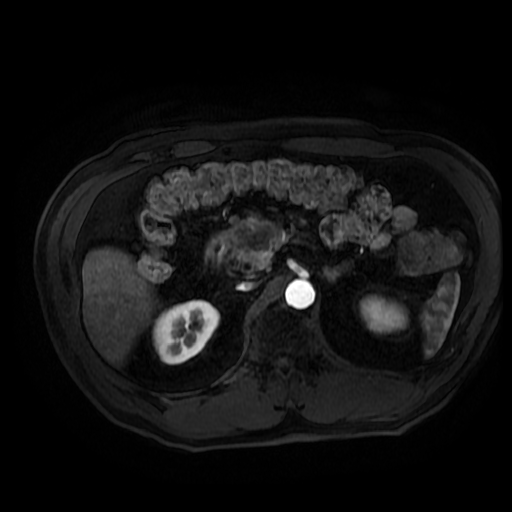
Picture 1: Axial slice of a post-contrast fat-suppressed T1-weighted MRI.
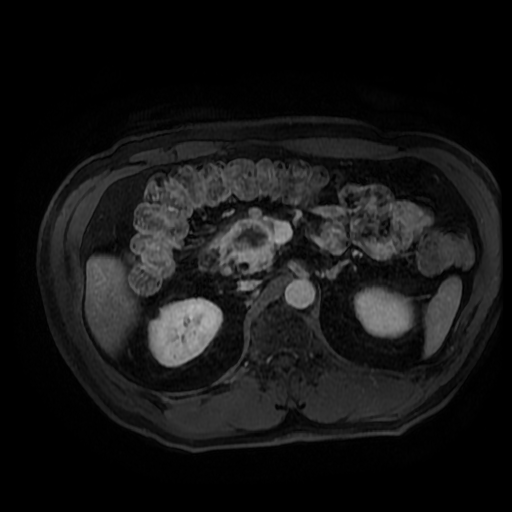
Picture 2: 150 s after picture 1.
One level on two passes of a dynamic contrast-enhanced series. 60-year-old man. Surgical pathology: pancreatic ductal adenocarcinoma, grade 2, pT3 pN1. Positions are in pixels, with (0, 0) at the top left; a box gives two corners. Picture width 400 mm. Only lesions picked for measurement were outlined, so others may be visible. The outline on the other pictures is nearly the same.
- Pancreatic head mass: 37 × 31 mm; box x1=227 y1=219 x2=272 y2=256